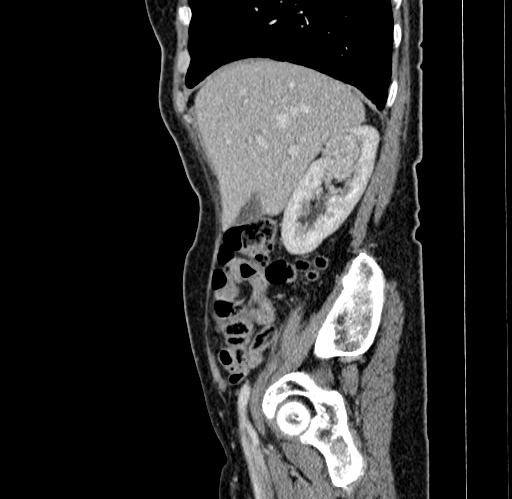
Venous-phase CT, sagittal reformat, soft-tissue window.
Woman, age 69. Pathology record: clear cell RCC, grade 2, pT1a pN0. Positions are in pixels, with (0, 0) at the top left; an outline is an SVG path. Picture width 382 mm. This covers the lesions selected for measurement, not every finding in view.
Selected for measurement:
- Right renal mass: 33 × 27 mm; outline M344 133L353 137L357 142L359 156L347 173L337 175L327 172L328 169L321 159L326 142L333 134Z